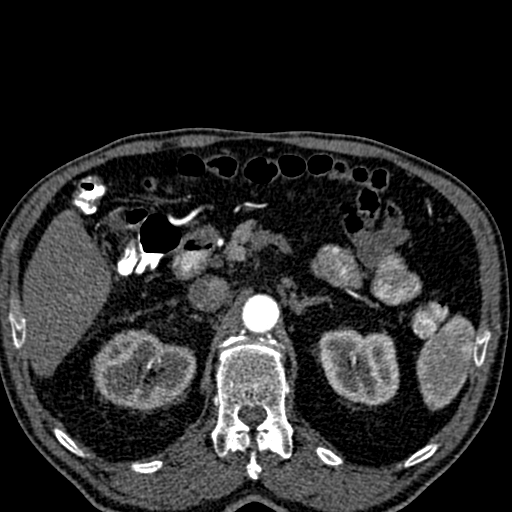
Picture 1: Contrast-enhanced CT (arterial phase), axial slice, soft-tissue window.
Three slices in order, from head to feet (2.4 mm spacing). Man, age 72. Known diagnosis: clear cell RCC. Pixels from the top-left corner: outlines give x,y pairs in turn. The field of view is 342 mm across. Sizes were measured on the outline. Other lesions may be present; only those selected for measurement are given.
Outer part of the outlined region in the right kidney: 21 × 7 mm; outline (125,339,134,340,134,343,131,347,116,356,109,358,110,353,118,342).
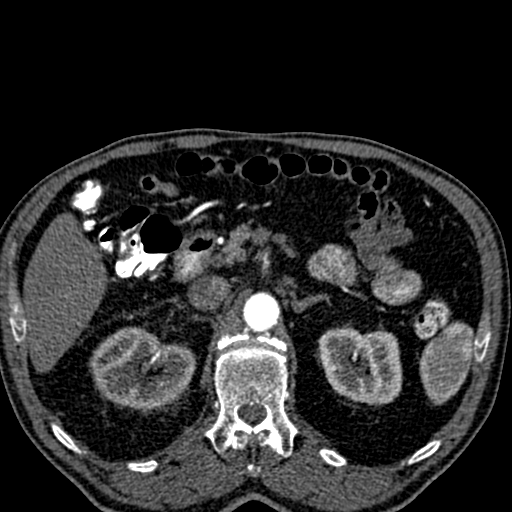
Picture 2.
The picture shows the edge of the outlined region in the right kidney, 29 × 12 mm; outline (128,334,132,336,133,343,124,354,106,366,98,365,98,355,115,336).
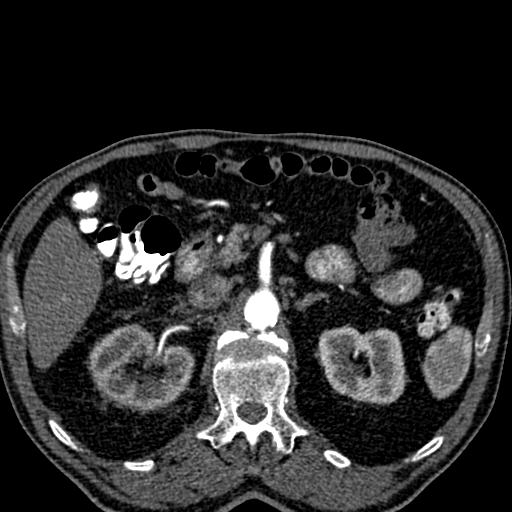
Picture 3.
Edge of the outlined region in the right kidney: 35 × 12 mm; outline (128,331,133,331,136,333,137,341,121,356,104,367,99,367,96,365,96,358,104,347,115,336).